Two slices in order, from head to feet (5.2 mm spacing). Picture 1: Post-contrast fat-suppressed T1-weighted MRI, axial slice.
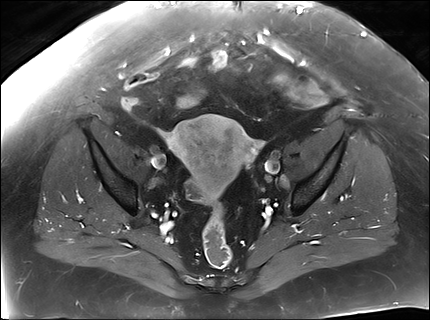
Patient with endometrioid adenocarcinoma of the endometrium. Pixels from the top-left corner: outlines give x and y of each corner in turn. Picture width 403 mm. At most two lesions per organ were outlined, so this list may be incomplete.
- Uterus (wall and tumor together): 80 × 72 mm; <outline>209 113 239 124 248 144 246 157 237 177 216 197 205 193 172 151 169 141 177 123</outline>
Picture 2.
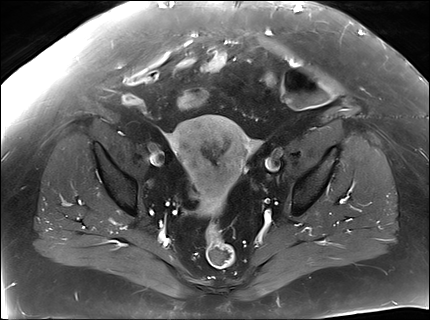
- Uterus (wall and tumor together): 94 mm in long axis; <outline>210 115 232 121 243 130 247 139 247 150 241 171 227 195 221 214 215 215 204 212 199 206 195 186 176 156 172 143 177 125 196 117</outline>